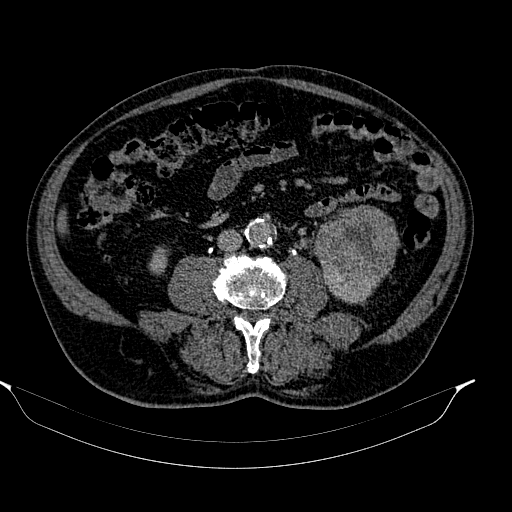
Contrast-enhanced CT, axial slice, soft-tissue window.
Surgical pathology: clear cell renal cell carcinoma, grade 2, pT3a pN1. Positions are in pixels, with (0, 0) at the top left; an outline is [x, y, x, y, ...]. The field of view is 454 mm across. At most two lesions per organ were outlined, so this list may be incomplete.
Measured lesion:
- Mass in the left kidney: 7.5 cm in long axis; outline [366, 205, 382, 210, 392, 219, 396, 231, 398, 247, 392, 269, 376, 277, 351, 278, 341, 275, 320, 258, 316, 249, 316, 236, 324, 223, 354, 206]